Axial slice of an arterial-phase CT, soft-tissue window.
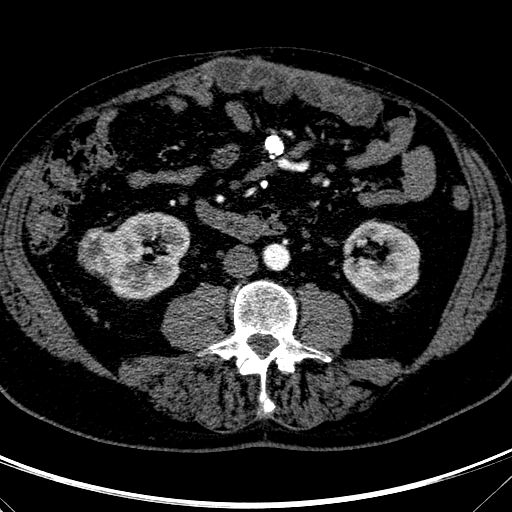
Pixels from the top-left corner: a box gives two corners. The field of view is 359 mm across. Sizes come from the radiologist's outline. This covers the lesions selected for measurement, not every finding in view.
- Right renal mass: 36 × 32 mm; box x1=78 y1=229 x2=125 y2=275
Tissue diagnosis of the right renal mass: clear cell renal cell carcinoma.